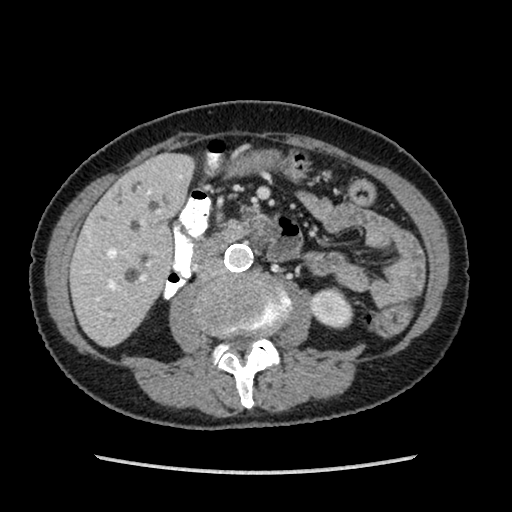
Picture 1: CT, axial slice, soft-tissue window (W 400, L 50).
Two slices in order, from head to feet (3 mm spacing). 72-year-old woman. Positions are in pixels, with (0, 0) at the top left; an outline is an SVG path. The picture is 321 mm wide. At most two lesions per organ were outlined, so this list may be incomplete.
FINDINGS: The picture shows a pancreatic mass, 23 × 21 mm, averaging 45 HU; outline M254 216H265L281 226V233L270 243L258 250H254L251 246L250 241V222Z.
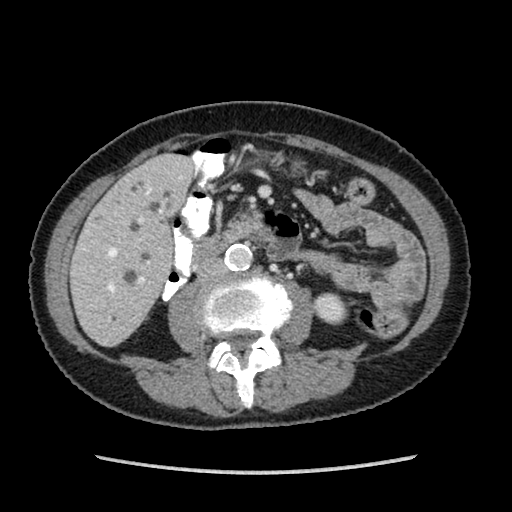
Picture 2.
FINDINGS: Edge of the pancreatic mass: 16 mm in long axis; outline M265 226H268L270 227L272 235L266 243L264 244H255L250 243L248 240V234L249 232L256 231Z.
IMPRESSION: Tissue diagnosis of the pancreatic mass: pancreatic ductal adenocarcinoma.